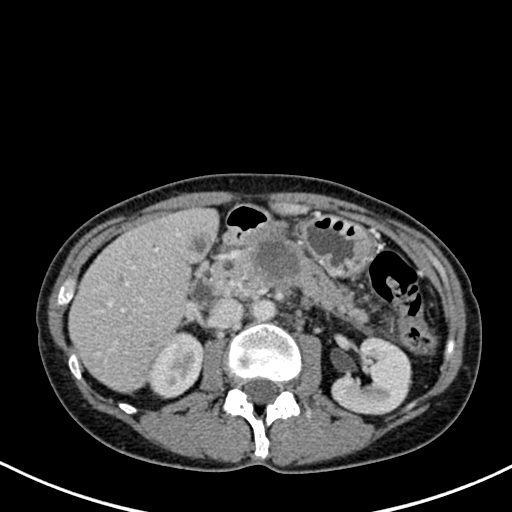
Picture 1: Axial slice of a contrast-enhanced CT, soft-tissue window (W 350, L 50).
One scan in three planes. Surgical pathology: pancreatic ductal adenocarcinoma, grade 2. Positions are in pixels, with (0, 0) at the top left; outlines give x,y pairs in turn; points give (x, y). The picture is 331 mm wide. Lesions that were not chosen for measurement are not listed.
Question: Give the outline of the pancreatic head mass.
Answer: Outline (270,235,282,236,299,246,303,257,303,267,295,281,275,286,256,277,252,269,251,259,253,247,259,239), 3.6 × 3.3 cm, about 40 HU.
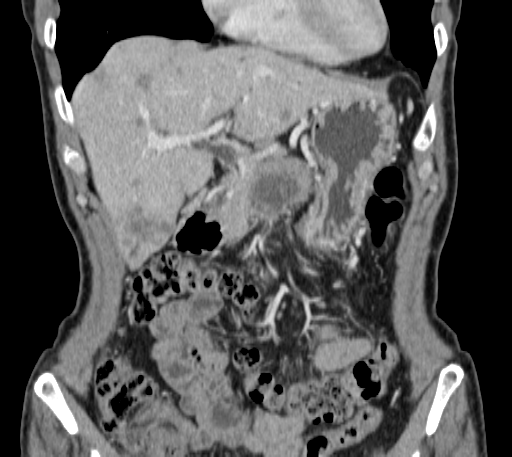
Picture 2: Contrast-enhanced CT, coronal reformat, soft-tissue window (W 350, L 50).
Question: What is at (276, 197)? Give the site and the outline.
Answer: Pancreatic head mass, 3.9 × 3.0 cm, mean 35 HU; outline (259,172,298,172,303,187,283,212,260,212,247,204,253,179).
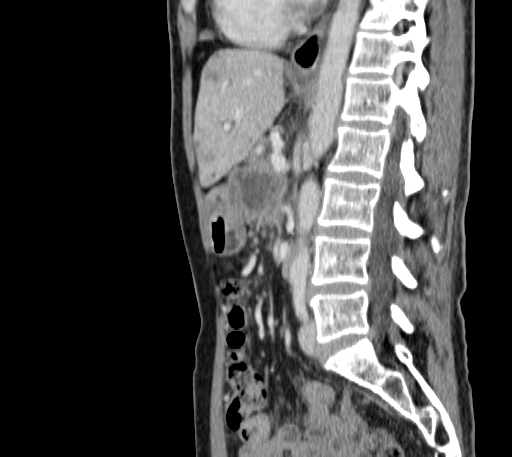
Picture 3: Contrast-enhanced CT, sagittal reformat, soft-tissue window (W 350, L 50).
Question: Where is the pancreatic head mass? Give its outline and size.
Answer: Outline (242,172,275,172,283,176,285,186,281,199,265,212,245,212,234,201,238,189,235,186,236,181), 3.6 cm in long axis, about 35 HU.
Whole pancreatic head mass: 3.6 × 3.3 × 2.7 cm (long axis, short axis, height); volume about 18 mL.